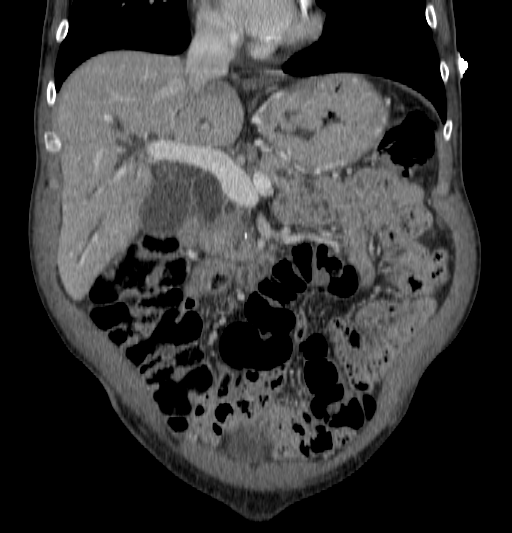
Coronal reformat of a venous-phase CT, soft-tissue window (W 450, L 110).
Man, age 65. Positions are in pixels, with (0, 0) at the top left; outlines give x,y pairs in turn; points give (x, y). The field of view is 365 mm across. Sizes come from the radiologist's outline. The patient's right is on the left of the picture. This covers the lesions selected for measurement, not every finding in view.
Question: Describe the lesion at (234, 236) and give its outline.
Answer: Mass in the head of the pancreas, 40 × 36 mm, mean 90 HU; outline (231,210,241,211,244,219,244,226,252,231,249,236,251,243,241,248,246,254,242,262,217,257,200,248,201,230,212,223,221,213).
Pathology of the mass in the head of the pancreas: ductal adenocarcinoma of the pancreas.